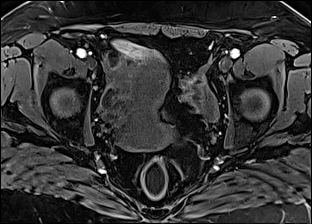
Picture 1: Axial slice of a post-contrast fat-suppressed T1-weighted MRI.
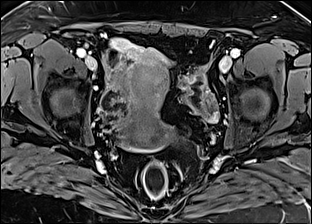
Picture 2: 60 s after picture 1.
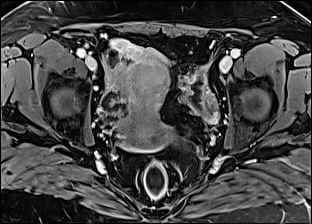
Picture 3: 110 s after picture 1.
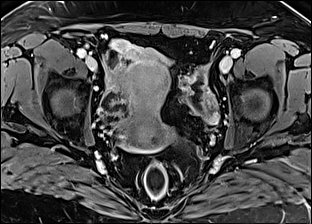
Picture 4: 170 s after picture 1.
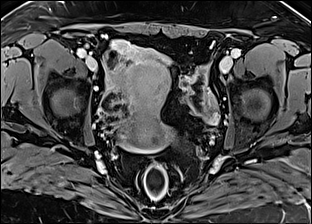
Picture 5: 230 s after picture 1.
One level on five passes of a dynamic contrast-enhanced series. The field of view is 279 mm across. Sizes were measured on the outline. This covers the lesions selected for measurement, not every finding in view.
The picture shows the uterus with the tumor inside it, 8.3 cm in long axis.
Compared with picture 1, the uterus with the tumor inside it has a signal of 1.6× on picture 2, 1.7× on picture 3, 1.8× on picture 4 and 1.9× on picture 5.
Pathology of the tumor in the uterus: endometrioid adenocarcinoma of the endometrium.